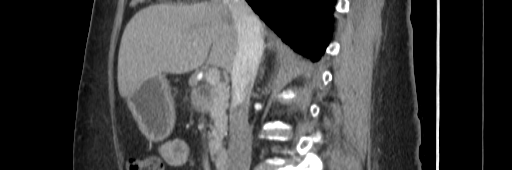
Sagittal reformat of an arterial-phase CT, soft-tissue window.
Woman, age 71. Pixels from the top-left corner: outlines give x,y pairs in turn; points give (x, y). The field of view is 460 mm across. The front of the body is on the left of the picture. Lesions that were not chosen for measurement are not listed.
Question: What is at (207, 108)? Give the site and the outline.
Answer: Pancreatic mass, 2.3 cm in long axis; outline (191,98,212,98,209,99,211,102,210,103,213,105,208,112,202,112,192,105,192,102,189,100).